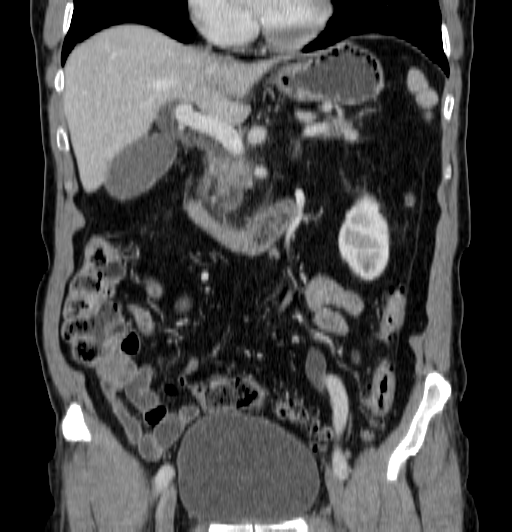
Coronal reformat of a CT, soft-tissue window (W 360, L 60).
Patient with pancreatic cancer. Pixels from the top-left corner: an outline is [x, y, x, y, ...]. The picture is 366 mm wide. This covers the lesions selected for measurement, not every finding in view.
The picture shows the outlined region in the pancreas, 4.1 cm in long axis, about 55 HU; outline [213, 154, 235, 154, 247, 161, 251, 169, 251, 180, 243, 190, 238, 205, 231, 205, 213, 191, 214, 182, 208, 173, 215, 170, 212, 159].